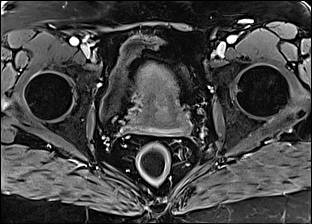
Picture 1: Post-contrast fat-suppressed T1-weighted MRI, axial slice.
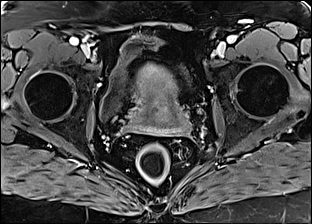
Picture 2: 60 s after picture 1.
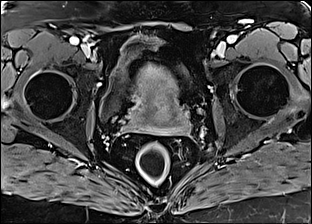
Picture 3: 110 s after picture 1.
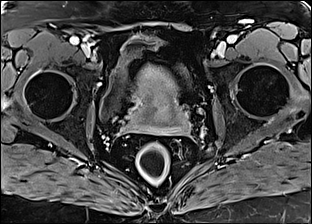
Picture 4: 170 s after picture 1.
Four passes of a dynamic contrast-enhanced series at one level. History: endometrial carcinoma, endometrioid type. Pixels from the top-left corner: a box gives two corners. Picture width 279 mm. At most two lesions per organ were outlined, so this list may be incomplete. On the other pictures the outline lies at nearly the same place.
FINDINGS: The uterus (wall and tumor together) is seen (64 × 44 mm); box x1=134 y1=63 x2=181 y2=127.